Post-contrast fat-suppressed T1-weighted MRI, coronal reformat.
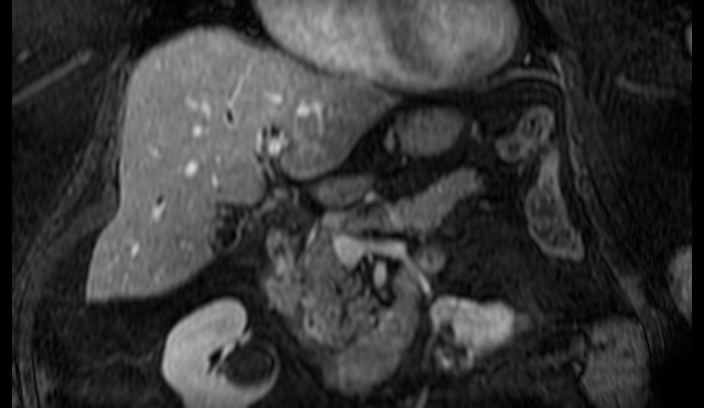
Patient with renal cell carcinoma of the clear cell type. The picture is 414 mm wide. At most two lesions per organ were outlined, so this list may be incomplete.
Tumor in the left kidney: 48 mm in long axis.